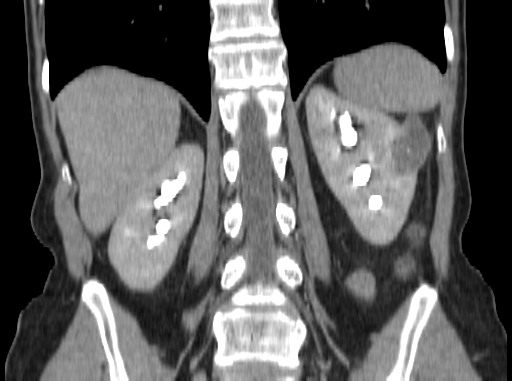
Coronal reformat of a contrast-enhanced CT (delayed phase), soft-tissue window (W 400, L 50).
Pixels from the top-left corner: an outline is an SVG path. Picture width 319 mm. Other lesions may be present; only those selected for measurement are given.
The picture shows a left renal mass, 43 × 26 mm, about 40 HU; outline M414 112L418 113L430 137V146L424 163L406 179H401L392 170L389 142L407 113Z.
Tissue diagnosis of the left renal mass: clear cell renal cell carcinoma.